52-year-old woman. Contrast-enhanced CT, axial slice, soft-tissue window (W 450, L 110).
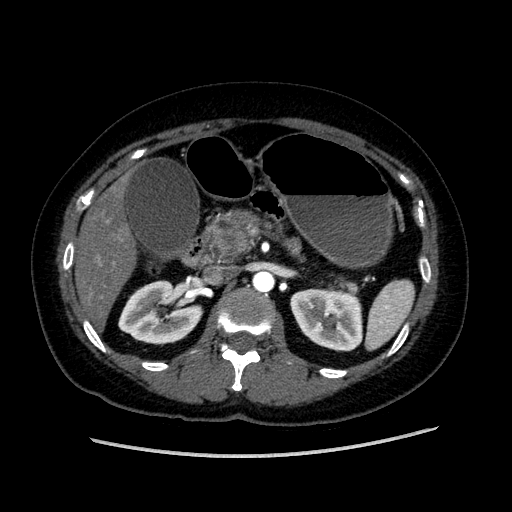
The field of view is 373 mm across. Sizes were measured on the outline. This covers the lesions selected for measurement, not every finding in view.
- Mass in the head of the pancreas: 1.9 cm in long axis, mean 75 HU
Tissue diagnosis of the mass in the head of the pancreas: ductal adenocarcinoma of the pancreas.